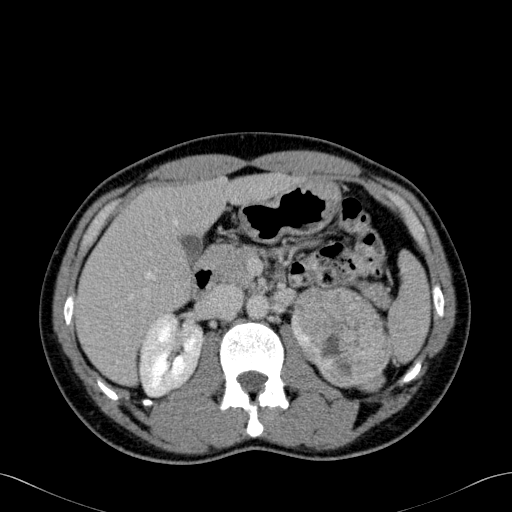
Picture 1: CT, axial slice, soft-tissue window (W 360, L 60). 351 mm wide.
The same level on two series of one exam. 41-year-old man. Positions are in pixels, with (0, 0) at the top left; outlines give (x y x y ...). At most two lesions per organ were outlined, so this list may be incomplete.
A mass in the left kidney is seen (85 mm in long axis, about 85 HU); outline (314 287 327 289 339 287 353 291 369 304 380 320 382 330 390 342 389 359 382 371 385 380 382 387 371 391 362 391 355 387 339 387 324 379 305 356 304 349 308 340 297 326 293 315 294 305 304 291).
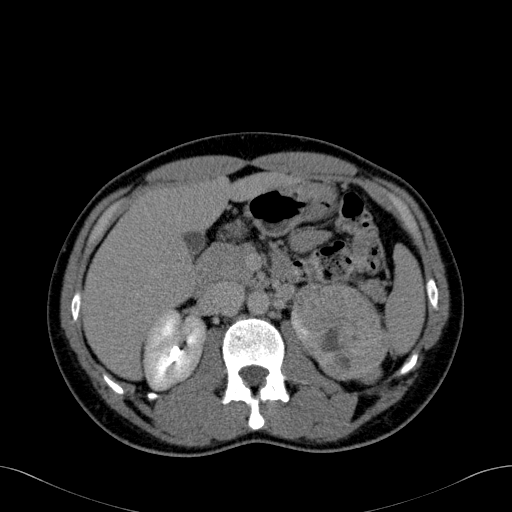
Picture 2: Contrast-enhanced CT (delayed phase), axial slice, soft-tissue window (W 400, L 90). 361 mm wide.
A mass in the left kidney is seen (85 mm in long axis, mean 80 HU); outline (339 283 348 285 364 295 378 315 387 342 387 350 381 363 381 374 375 383 366 383 334 378 324 373 307 352 304 344 307 334 294 307 296 293 302 287 312 284 324 285).
The mass in the left kidney measures 85 HU on picture 1 and 80 HU on picture 2 (delayed phase).